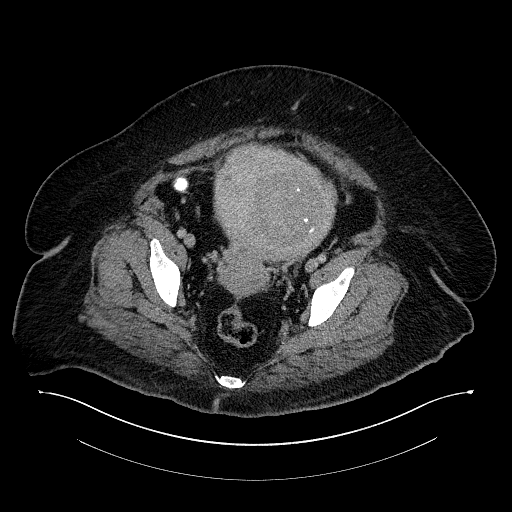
Picture 1: Contrast-enhanced CT, axial slice, soft-tissue window.
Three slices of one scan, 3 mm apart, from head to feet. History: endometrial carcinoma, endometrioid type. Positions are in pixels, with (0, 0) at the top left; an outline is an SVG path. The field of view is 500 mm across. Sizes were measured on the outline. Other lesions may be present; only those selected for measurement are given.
- Tumor-bearing uterus: 15.0 cm in long axis; outline M262 144L281 149L296 157L322 176L333 195L331 221L325 235L317 244L294 256L264 260L262 265L265 271L264 282L262 288L250 295H240L228 291L219 280V269L229 247V237L217 215L214 194L220 170L229 155L241 147Z
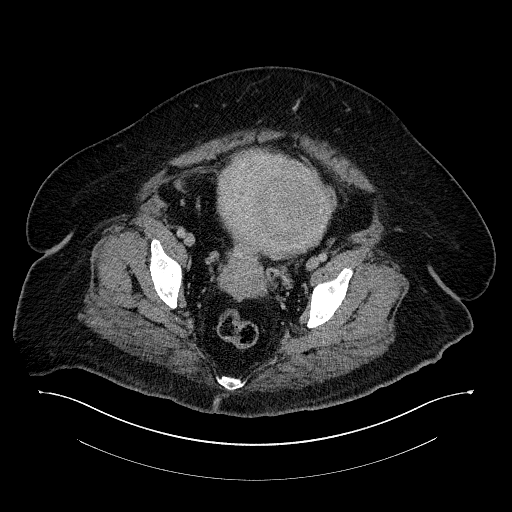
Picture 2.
- Tumor-bearing uterus: 15.0 × 11.1 cm; outline M266 149L291 158L307 168L329 197L331 211L321 239L306 251L283 257L261 254L259 260L265 281L264 293L254 298L237 299L220 290L217 283L233 242L231 230L221 210L220 181L222 173L235 157L249 150Z
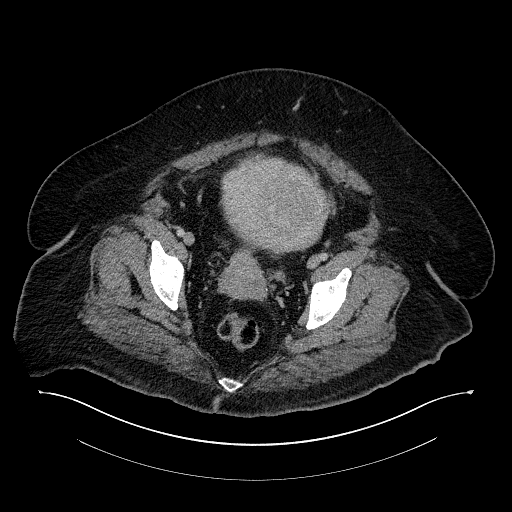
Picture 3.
- Tumor-bearing uterus (part 1 of 2): 5.2 × 4.5 cm; outline M246 250L251 253L265 281L266 293L261 299L235 298L218 291V285L225 269L233 256L240 251Z
- Tumor-bearing uterus (part 2 of 2): 11.2 × 9.1 cm; outline M264 156L283 158L306 169L329 200V213L319 239L306 248L279 252L258 248L237 237L228 224L221 205V182L226 171L244 161Z